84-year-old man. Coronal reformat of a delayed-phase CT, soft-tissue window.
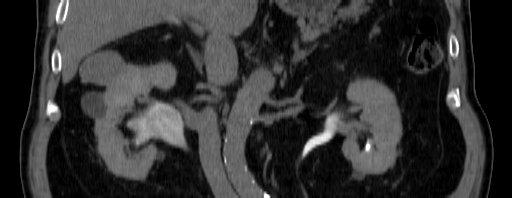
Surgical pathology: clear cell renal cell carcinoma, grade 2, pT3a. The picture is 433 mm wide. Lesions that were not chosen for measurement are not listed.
Measured lesions: Mass in the right kidney: 41 × 31 mm. A lesion in the left adrenal gland is seen (14 × 9 mm).